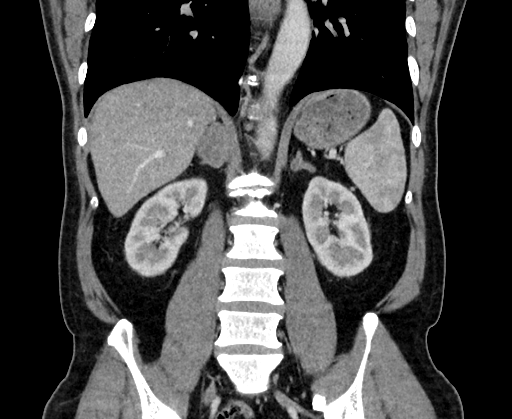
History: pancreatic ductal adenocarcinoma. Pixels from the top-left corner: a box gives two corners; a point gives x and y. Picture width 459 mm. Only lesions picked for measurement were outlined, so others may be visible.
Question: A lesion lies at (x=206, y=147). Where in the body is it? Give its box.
Answer: Right adrenal mass, 4.0 × 3.0 cm, mean 50 HU; box x1=196 y1=122 x2=228 y2=166.
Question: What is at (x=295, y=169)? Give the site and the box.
Answer: Left adrenal mass, 2.4 × 1.4 cm, averaging 50 HU; box x1=289 y1=156 x2=315 y2=171.
Contrast-enhanced CT, coronal reformat, soft-tissue window (W 350, L 50).